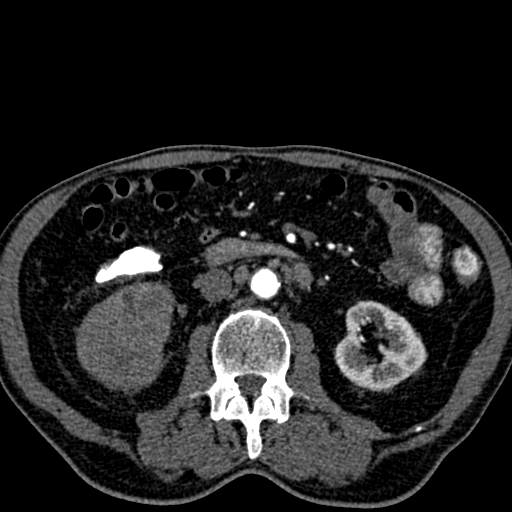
Picture 1: Arterial-phase CT, axial slice, soft-tissue window (W 450, L 110).
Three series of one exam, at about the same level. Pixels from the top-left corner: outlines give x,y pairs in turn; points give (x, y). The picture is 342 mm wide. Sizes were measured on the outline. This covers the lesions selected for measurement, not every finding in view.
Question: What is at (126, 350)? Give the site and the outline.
Answer: Outlined region in the right kidney, 79 mm in long axis, about 55 HU; outline (162,283,173,293,173,307,157,377,146,387,131,391,114,388,96,380,84,367,77,349,77,336,87,315,99,303,130,285).
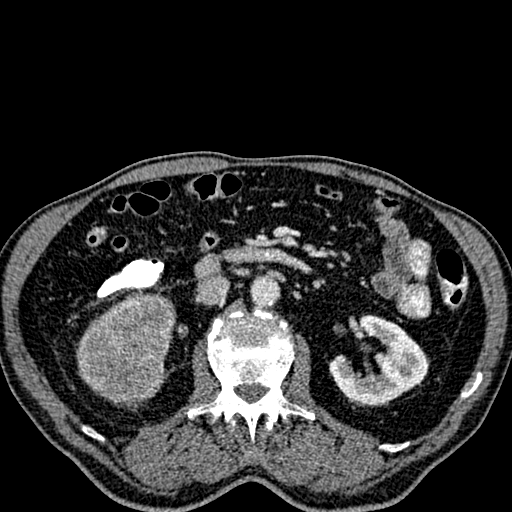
Picture 2: Axial slice of a venous-phase CT, soft-tissue window (W 360, L 60).
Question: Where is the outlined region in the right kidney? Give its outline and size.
Answer: Outline (131,294,162,297,171,304,175,315,163,359,162,379,158,388,147,400,131,405,121,404,97,394,83,381,77,364,78,347,86,329,98,315), 79 × 63 mm, mean 85 HU.
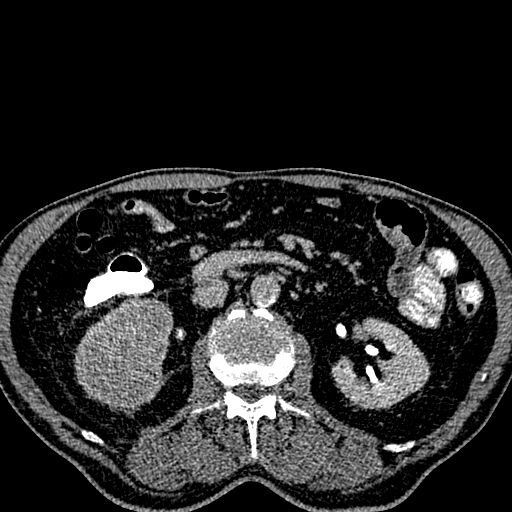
Picture 3: Contrast-enhanced CT (delayed phase), axial slice, soft-tissue window (W 300, L 70).
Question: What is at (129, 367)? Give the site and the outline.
Answer: Outlined region in the right kidney, 79 × 61 mm, about 80 HU; outline (136,298,155,299,170,309,173,321,166,343,160,385,155,395,140,407,109,407,93,399,83,388,76,369,77,346,95,322,121,304).
Mean attenuation of the outlined region in the right kidney: 55 HU on picture 1 (arterial phase), 85 HU on picture 2 (venous phase) and 80 HU on picture 3 (delayed phase).
The tumor in the right kidney proved to be clear cell RCC.